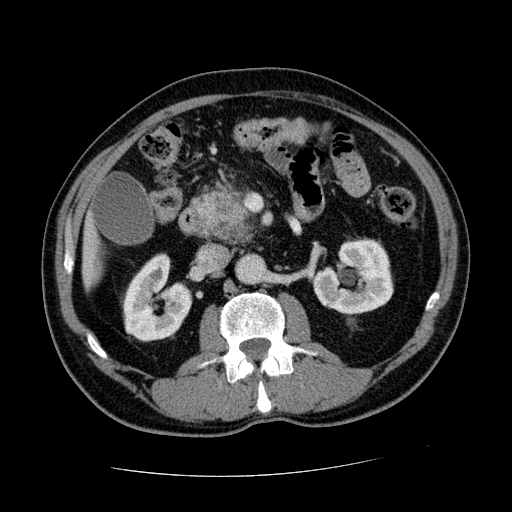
CT, axial slice, soft-tissue window.
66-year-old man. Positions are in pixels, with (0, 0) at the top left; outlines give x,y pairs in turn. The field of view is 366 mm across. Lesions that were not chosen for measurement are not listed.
- Region outlined for the tumor in the pancreas: 43 × 34 mm; outline (221,191,227,191,236,196,244,205,249,225,245,237,237,242,228,242,210,234,193,210,196,203,204,197)